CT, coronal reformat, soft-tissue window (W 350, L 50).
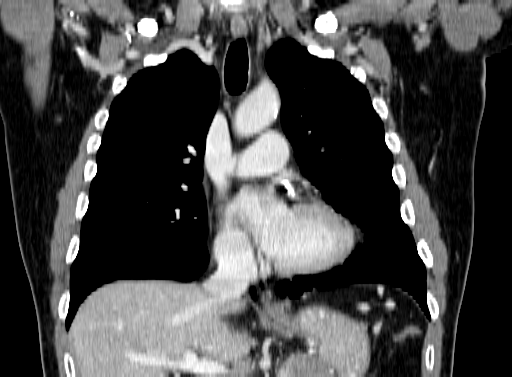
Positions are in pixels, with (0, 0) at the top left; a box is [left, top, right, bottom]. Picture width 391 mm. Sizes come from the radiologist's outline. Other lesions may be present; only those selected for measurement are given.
Part of the mass in the pancreas at the edge of the picture: box [289, 353, 328, 376].